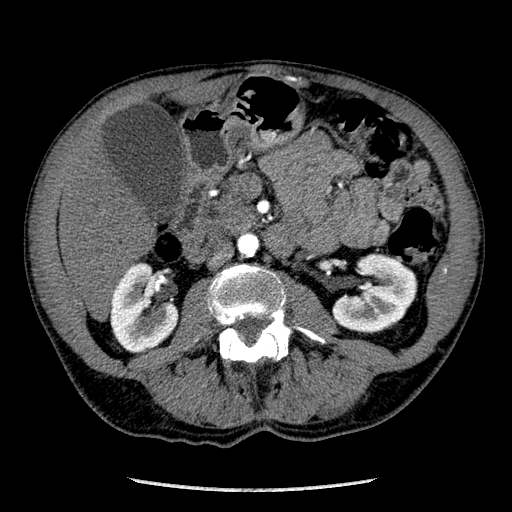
Picture 1: Arterial-phase CT, axial slice, soft-tissue window (W 300, L 70). 360 mm wide.
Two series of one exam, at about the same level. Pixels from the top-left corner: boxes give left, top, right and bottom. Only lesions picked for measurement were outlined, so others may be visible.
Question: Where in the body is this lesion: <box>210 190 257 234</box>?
Answer: Tumor in the head of the pancreas, 3.6 × 2.9 cm, mean 55 HU.
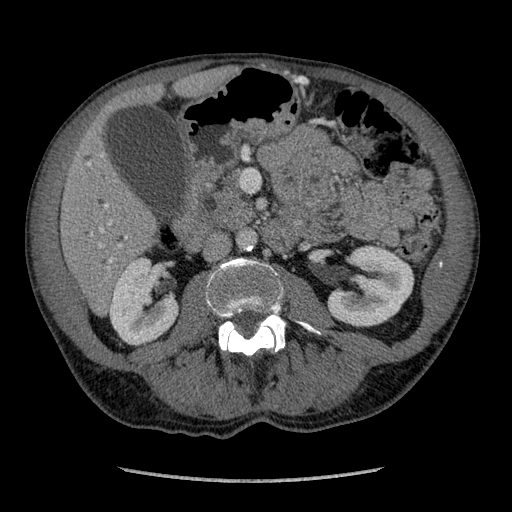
Picture 2: Venous-phase CT, axial slice, soft-tissue window (W 450, L 110). 365 mm wide.
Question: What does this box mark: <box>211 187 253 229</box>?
Answer: Tumor in the head of the pancreas, 3.2 cm in long axis, mean 90 HU.
Mean attenuation of the tumor in the head of the pancreas: 55 HU on picture 1 (arterial phase) and 90 HU on picture 2 (venous phase).
Pathology of the tumor in the head of the pancreas: ductal adenocarcinoma of the pancreas.